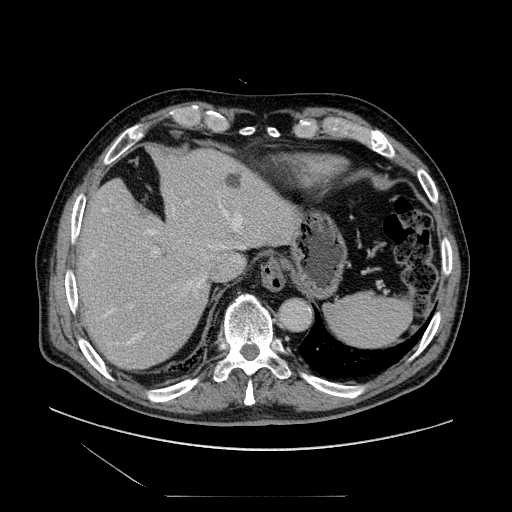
Picture 1: Axial slice of a contrast-enhanced CT (venous phase), soft-tissue window (W 350, L 50).
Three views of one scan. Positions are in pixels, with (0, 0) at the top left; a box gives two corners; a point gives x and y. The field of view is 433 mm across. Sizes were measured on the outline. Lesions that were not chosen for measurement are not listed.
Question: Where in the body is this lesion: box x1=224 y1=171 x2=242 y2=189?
Answer: Lesion in the liver, 18 mm in long axis, mean 25 HU.
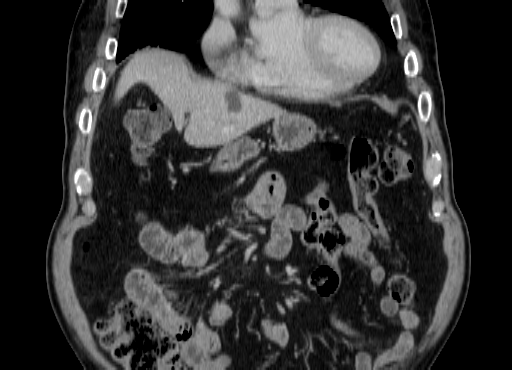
Picture 2: Coronal reformat of a venous-phase CT, soft-tissue window (W 350, L 50).
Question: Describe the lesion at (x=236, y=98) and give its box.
Answer: Lesion in the liver, 22 × 15 mm, averaging 20 HU; box x1=223 y1=89 x2=242 y2=111.
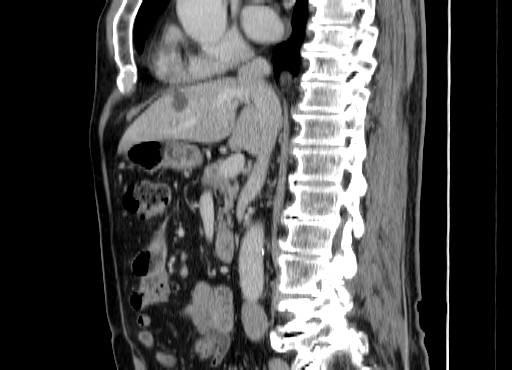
Picture 3: Venous-phase CT, sagittal reformat, soft-tissue window (W 350, L 50).
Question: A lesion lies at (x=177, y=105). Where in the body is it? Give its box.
Answer: Lesion in the liver, 20 mm in long axis, averaging 20 HU; box x1=171 y1=89 x2=189 y2=111.
In three dimensions the lesion in the liver is 18 × 16 mm across and 20 mm from top to bottom, with a volume near 2.7 mL.